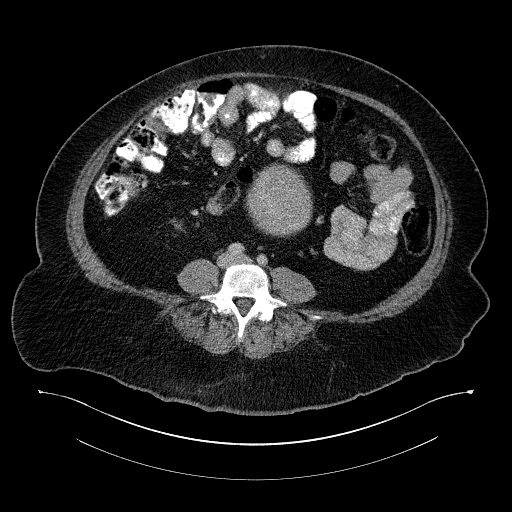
Picture 1: Axial slice of a contrast-enhanced CT, soft-tissue window (W 350, L 50).
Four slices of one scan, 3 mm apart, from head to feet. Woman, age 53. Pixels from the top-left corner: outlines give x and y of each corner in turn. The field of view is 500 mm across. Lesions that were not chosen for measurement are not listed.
Edge of the uterus: 7.1 × 6.1 cm; <outline>281 165 294 171 301 177 310 196 311 214 307 224 295 233 273 235 263 231 254 223 250 213 248 199 258 175 269 166</outline>.
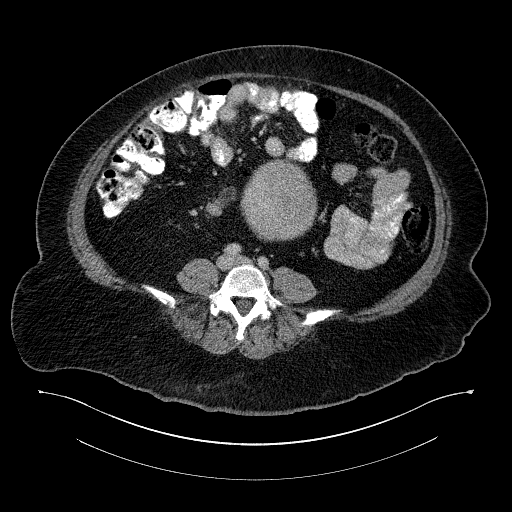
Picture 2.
The picture shows the edge of the uterus, 8.0 cm in long axis; <outline>282 160 293 163 312 187 315 216 310 228 299 236 275 240 262 238 253 233 243 215 241 198 253 172 268 161</outline>.
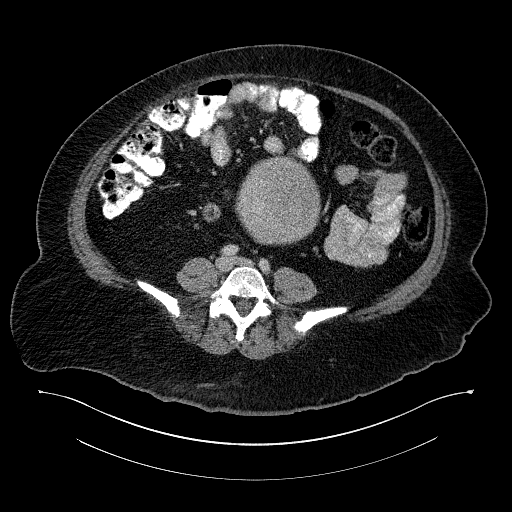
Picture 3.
Edge of the uterus: 8.7 × 8.2 cm; <outline>273 157 290 158 300 163 313 179 319 198 319 216 314 227 305 236 293 242 273 244 256 239 243 226 236 207 239 191 248 173 261 161</outline>.
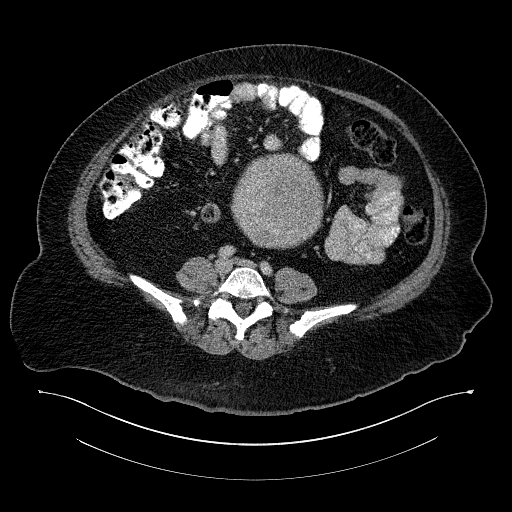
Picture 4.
The uterus is seen (9.4 × 9.0 cm, mean 75 HU); <outline>273 154 289 154 303 160 315 172 323 195 323 215 317 229 294 246 269 247 255 243 239 228 232 211 235 189 244 171 255 161</outline>.